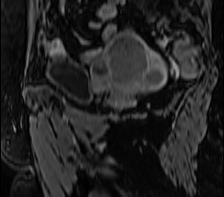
TECHNIQUE: Post-contrast fat-suppressed T1-weighted MRI, sagittal reformat.
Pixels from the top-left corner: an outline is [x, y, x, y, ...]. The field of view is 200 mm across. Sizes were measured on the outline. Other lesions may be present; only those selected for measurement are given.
FINDINGS: Uterus with the tumor inside it: 7.2 × 6.8 cm; outline [120, 31, 132, 31, 141, 36, 148, 46, 160, 53, 167, 68, 167, 82, 156, 91, 131, 96, 136, 101, 135, 106, 127, 109, 114, 109, 106, 104, 109, 94, 92, 91, 90, 69, 100, 58, 104, 47].
IMPRESSION: Tissue diagnosis of the tumor in the uterus: endometrioid adenocarcinoma of the endometrium.